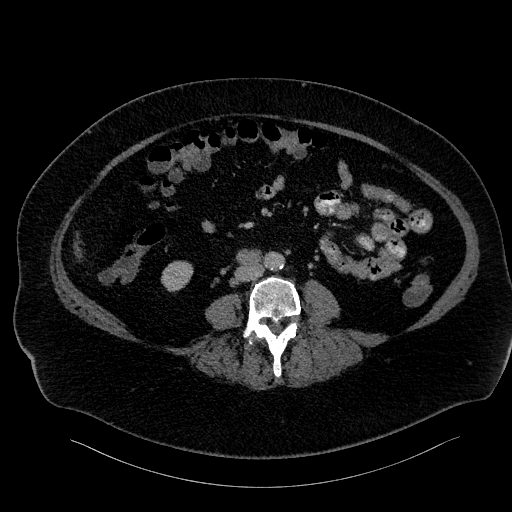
Picture 1: Axial slice of a CT, soft-tissue window (W 400, L 90).
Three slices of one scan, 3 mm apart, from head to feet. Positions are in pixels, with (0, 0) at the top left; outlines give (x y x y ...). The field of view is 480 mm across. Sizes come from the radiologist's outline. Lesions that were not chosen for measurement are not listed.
Selected for measurement: Retroperitoneal lymph node: 16 mm in short axis, mean 60 HU; outline (242 249 257 249 261 252 262 257 257 262 245 265 239 264 236 257 238 251).
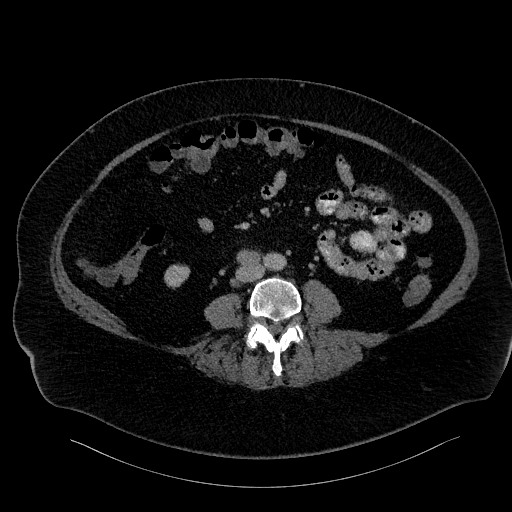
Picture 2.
Retroperitoneal lymph node: 16 mm in short axis, about 65 HU; outline (242 249 255 249 258 252 259 259 254 264 244 264 237 262 237 254).
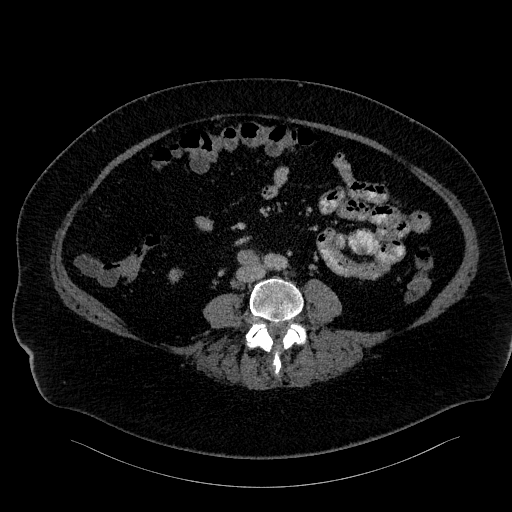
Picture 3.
A retroperitoneal lymph node is seen (15 mm in short axis, about 65 HU); outline (241 249 253 249 255 251 257 261 249 263 241 263 237 258 237 253).